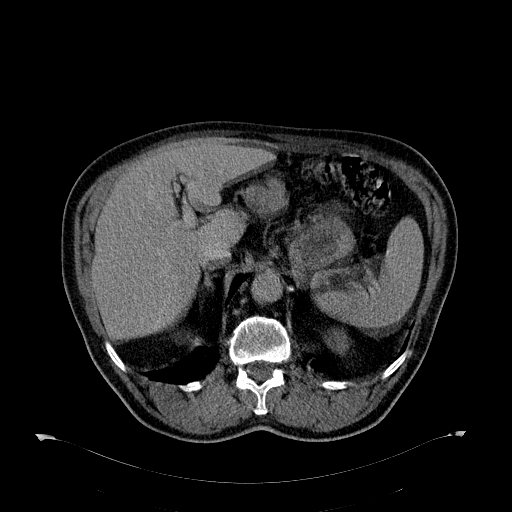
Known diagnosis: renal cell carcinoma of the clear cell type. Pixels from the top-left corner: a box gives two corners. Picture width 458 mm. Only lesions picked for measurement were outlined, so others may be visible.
Retroperitoneal lymph node: 13 × 11 mm, about 15 HU; box x1=269 y1=247 x2=281 y2=259.
Axial slice of a venous-phase CT, soft-tissue window (W 400, L 90), mean of 3 thin slices.